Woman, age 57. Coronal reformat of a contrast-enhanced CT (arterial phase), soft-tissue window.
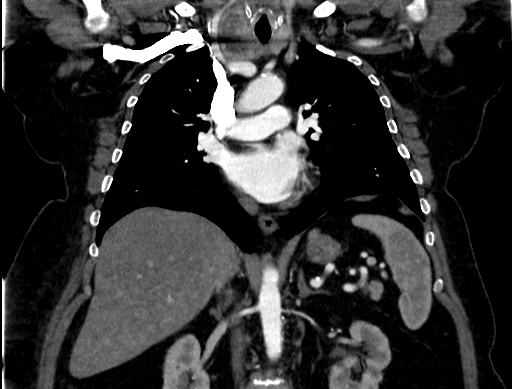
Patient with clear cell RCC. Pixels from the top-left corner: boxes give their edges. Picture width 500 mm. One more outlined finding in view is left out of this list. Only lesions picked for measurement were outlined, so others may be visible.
- Mass in the thyroid: 58 × 39 mm; box (left=217, top=3, right=266, bottom=61)